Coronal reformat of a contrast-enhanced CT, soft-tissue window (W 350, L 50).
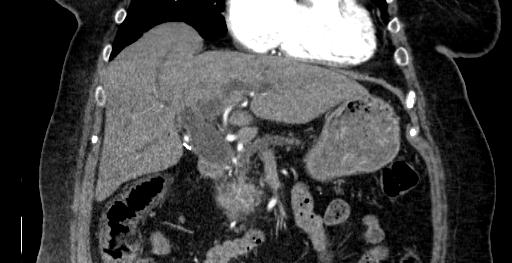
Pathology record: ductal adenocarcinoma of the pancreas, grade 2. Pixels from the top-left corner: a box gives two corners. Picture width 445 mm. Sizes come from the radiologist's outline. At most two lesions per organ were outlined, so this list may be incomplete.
[{"finding": "pancreatic head mass", "details": "28 × 15 mm, mean 65 HU", "box": "x1=227 y1=191 x2=258 y2=207"}]